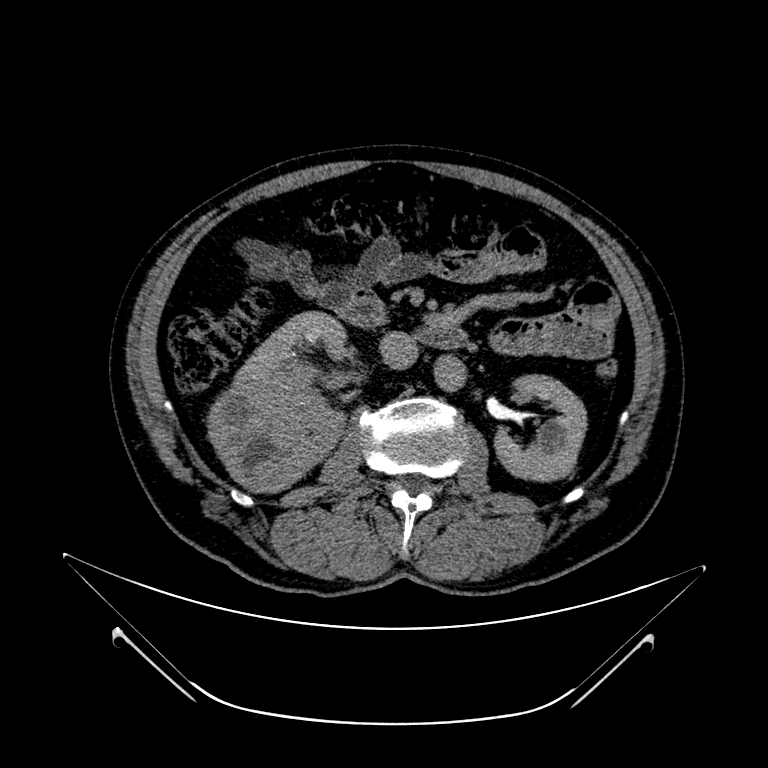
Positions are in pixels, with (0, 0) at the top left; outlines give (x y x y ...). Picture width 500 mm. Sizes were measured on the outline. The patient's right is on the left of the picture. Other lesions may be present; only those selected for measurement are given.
[{"finding": "outlined region in the right kidney", "details": "92 mm in long axis", "outline": "(299 362 307 364 313 371 321 393 327 402 343 413 344 428 339 441 307 474 283 489 257 491 239 487 232 480 212 446 207 428 209 407 229 386 258 371 279 363)"}, {"finding": "lesion in the left kidney", "details": "25 × 20 mm", "outline": "(551 420 556 420 561 422 567 432 567 445 565 449 558 456 554 457 548 457 542 454 538 447 537 435 539 429 543 424)"}]
Axial slice of a delayed-phase CT, soft-tissue window (W 300, L 70), mean of 3 thin slices.